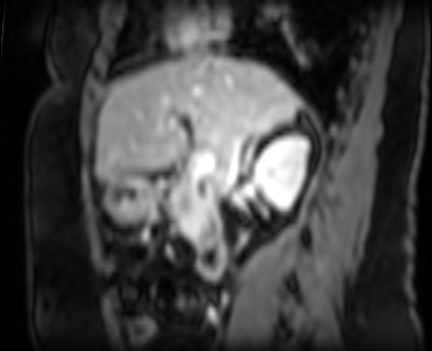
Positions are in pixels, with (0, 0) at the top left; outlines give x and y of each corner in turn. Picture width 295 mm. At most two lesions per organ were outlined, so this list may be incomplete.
Tumor in the head of the pancreas: 2.5 × 1.8 cm; <outline>180 215 214 216 203 225 199 239 196 240 186 239 178 222 178 216</outline>.
Pathology of the tumor in the head of the pancreas: ductal adenocarcinoma of the pancreas.
Sagittal reformat of a post-contrast fat-suppressed T1-weighted MRI.